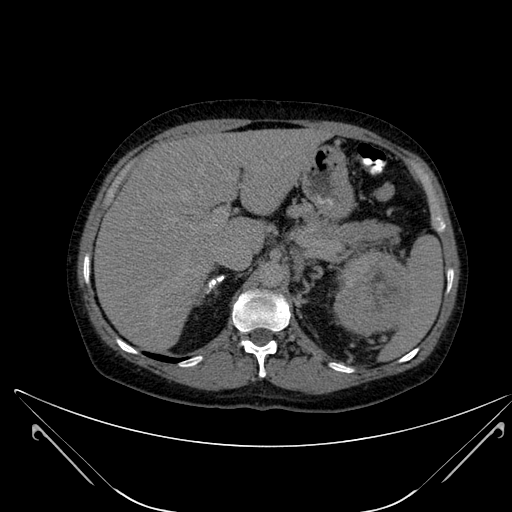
Axial slice of a delayed-phase CT, soft-tissue window (W 400, L 90), mean of 3 thin slices.
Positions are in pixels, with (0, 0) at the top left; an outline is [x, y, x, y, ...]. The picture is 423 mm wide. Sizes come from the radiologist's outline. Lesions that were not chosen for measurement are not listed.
- Mass in the left kidney: 72 × 71 mm, mean 70 HU; outline [368, 251, 389, 253, 408, 270, 413, 289, 413, 306, 409, 319, 402, 328, 364, 335, 339, 323, 334, 312, 334, 302, 348, 261]
Tissue diagnosis of the mass in the left kidney: clear cell renal cell carcinoma.